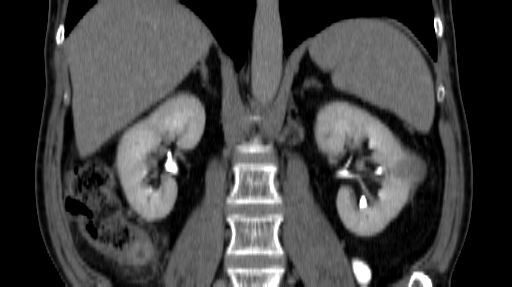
Coronal reformat of a contrast-enhanced CT (delayed phase), soft-tissue window (W 450, L 110).
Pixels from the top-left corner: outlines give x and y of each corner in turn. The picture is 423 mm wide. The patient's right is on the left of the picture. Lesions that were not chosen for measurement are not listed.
Selected for measurement: The picture shows a tumor in the left kidney, 30 × 29 mm; <outline>408 149 413 149 425 161 423 164 425 168 422 174 422 180 416 184 405 184 392 176 391 164</outline>.
Tissue diagnosis of the tumor in the left kidney: clear cell RCC.